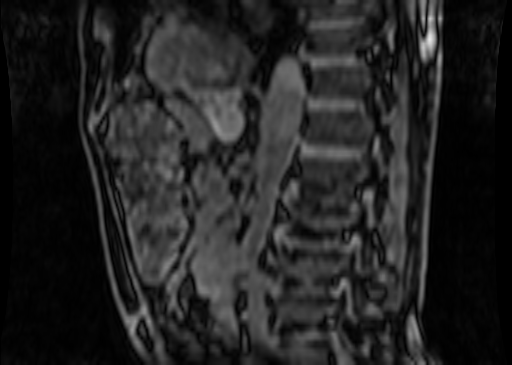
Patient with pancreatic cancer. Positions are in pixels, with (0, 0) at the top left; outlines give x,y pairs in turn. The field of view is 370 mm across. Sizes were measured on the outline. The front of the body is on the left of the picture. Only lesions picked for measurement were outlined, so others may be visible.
Selected for measurement: The picture shows a mass in the pancreas, 47 mm in long axis; outline (219,232,235,242,234,251,238,254,232,262,234,276,218,293,199,293,196,289,194,262,200,246,207,242,208,234).
Fat-suppressed T1-weighted MRI, sagittal reformat.